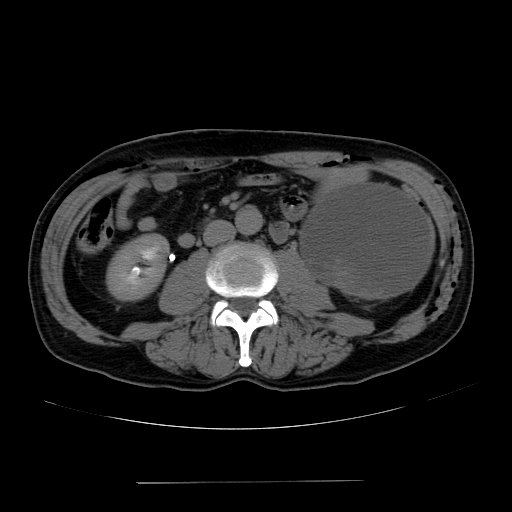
Picture 1: Axial slice of a contrast-enhanced CT, soft-tissue window.
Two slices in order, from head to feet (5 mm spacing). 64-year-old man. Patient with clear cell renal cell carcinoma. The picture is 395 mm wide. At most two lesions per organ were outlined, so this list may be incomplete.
Selected for measurement: A mass in the left kidney is seen (105 × 89 mm).
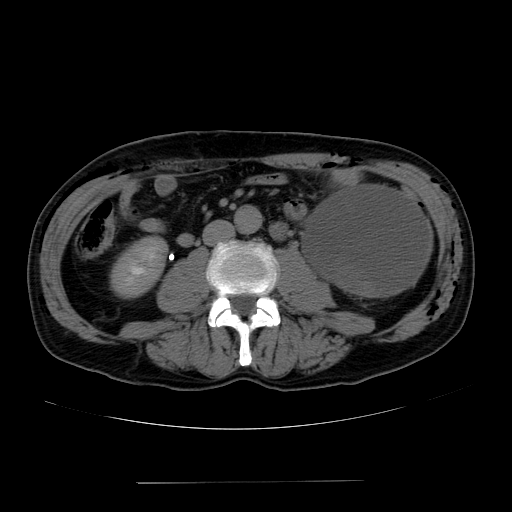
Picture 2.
A mass in the left kidney is seen (103 mm in long axis).